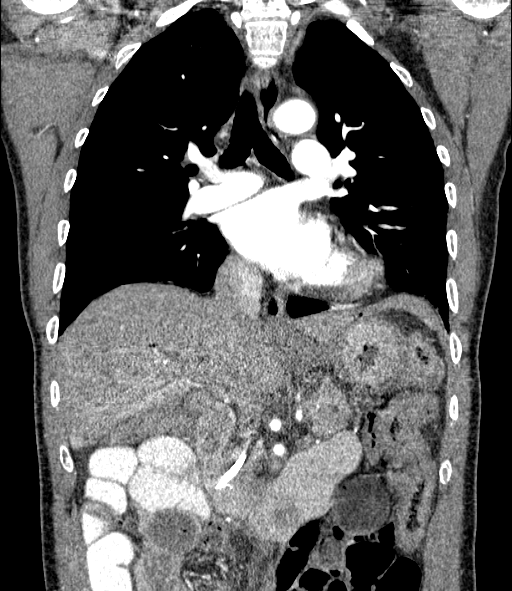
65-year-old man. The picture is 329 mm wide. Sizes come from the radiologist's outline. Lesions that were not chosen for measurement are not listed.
- Pancreatic mass: 3.3 cm in long axis
Contrast-enhanced CT, coronal reformat, soft-tissue window.